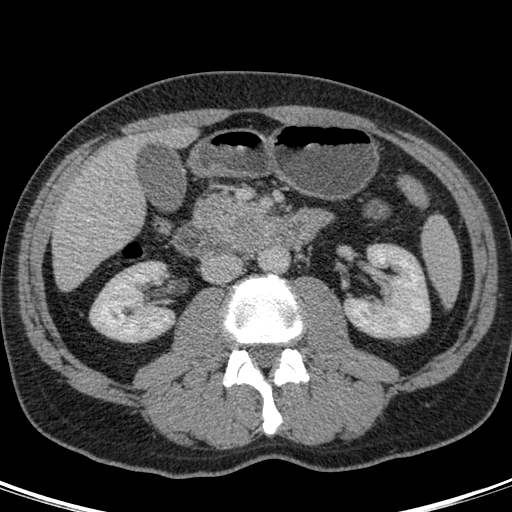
Picture 1: Axial slice of a contrast-enhanced CT (venous phase), soft-tissue window, mean of 5 thin slices.
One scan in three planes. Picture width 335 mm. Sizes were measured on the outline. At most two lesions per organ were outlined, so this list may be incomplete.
- Tumor in the head of the pancreas: 63 mm in long axis
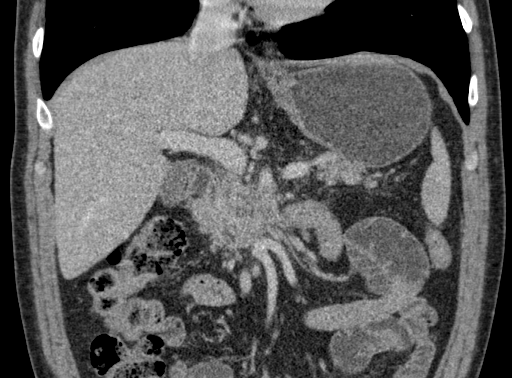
Picture 2: Contrast-enhanced CT (venous phase), coronal reformat, soft-tissue window.
- Tumor in the head of the pancreas: 61 × 48 mm
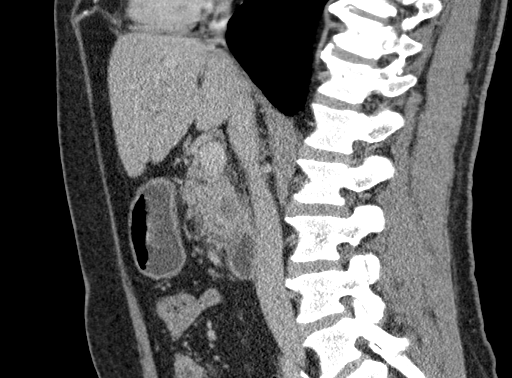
Picture 3: Sagittal reformat of a contrast-enhanced CT (venous phase), soft-tissue window (W 400, L 40).
- Tumor in the head of the pancreas: 62 × 36 mm
Over the whole scan the tumor in the head of the pancreas measures 64 × 35 mm across and 56 mm from top to bottom, about 46 mL.
The tumor in the head of the pancreas proved to be ductal adenocarcinoma of the pancreas.